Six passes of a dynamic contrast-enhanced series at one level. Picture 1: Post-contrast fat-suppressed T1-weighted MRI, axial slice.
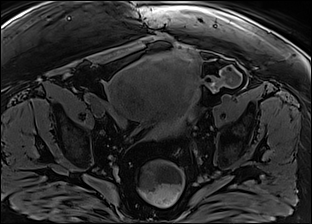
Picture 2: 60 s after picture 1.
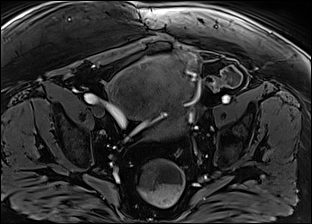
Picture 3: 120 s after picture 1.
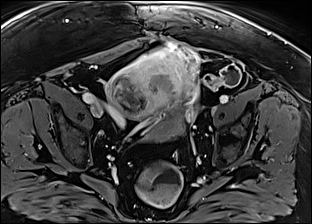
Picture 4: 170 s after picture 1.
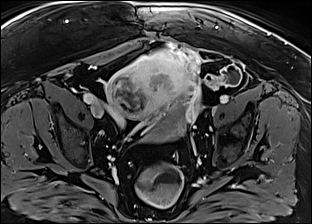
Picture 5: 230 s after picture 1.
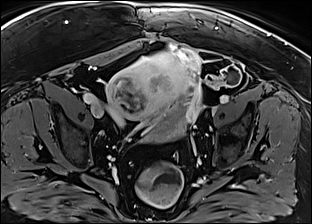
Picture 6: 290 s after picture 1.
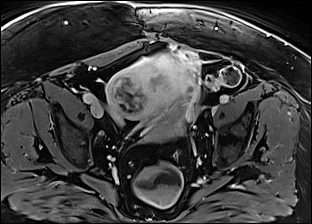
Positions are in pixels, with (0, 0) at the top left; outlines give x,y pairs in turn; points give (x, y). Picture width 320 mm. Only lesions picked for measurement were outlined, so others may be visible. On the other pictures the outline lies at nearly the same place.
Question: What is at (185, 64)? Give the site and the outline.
Answer: Tumor-bearing uterus, 111 mm in long axis; outline (169,45,191,49,199,54,202,67,201,93,194,120,188,124,182,136,138,143,149,122,130,119,114,112,106,96,108,82,121,69,145,56,161,51).
Signal of the tumor-bearing uterus, relative to picture 1: 1.2× on picture 2, 2.3× on picture 3, 2.4× on picture 4, 2.5× on picture 5 and 2.4× on picture 6.
The tumor in the uterus proved to be endometrial carcinoma, endometrioid type.